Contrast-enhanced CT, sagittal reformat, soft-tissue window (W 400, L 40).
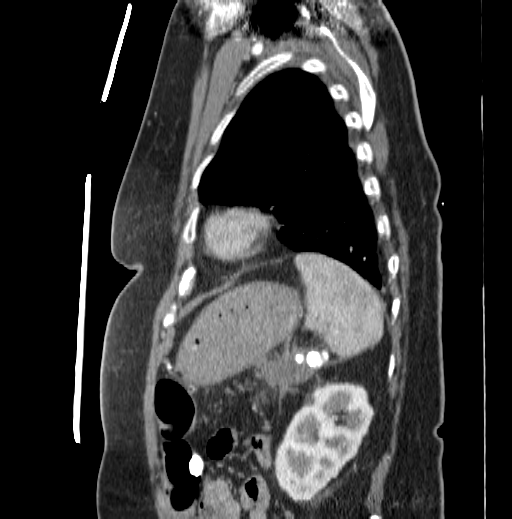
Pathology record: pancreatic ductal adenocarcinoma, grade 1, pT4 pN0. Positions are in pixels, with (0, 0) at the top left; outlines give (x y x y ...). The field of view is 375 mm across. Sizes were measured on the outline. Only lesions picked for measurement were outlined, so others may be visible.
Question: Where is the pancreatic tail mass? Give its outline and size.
Answer: Outline (293 344 303 349 294 356 297 362 306 363 317 369 304 381 291 384 270 384 262 381 266 378 260 370 266 361 281 361 288 357), 42 × 30 mm, mean 40 HU.